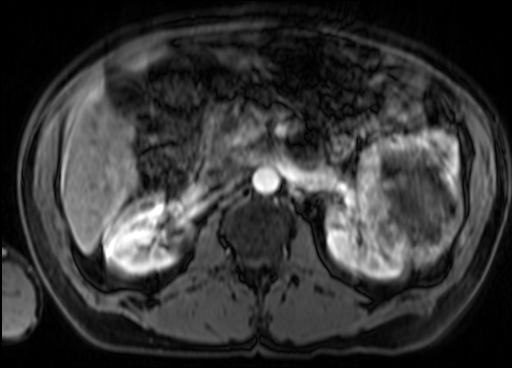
Picture 1: Axial slice of a post-contrast fat-suppressed T1-weighted MRI.
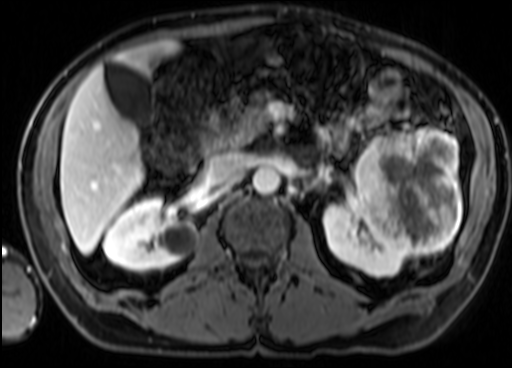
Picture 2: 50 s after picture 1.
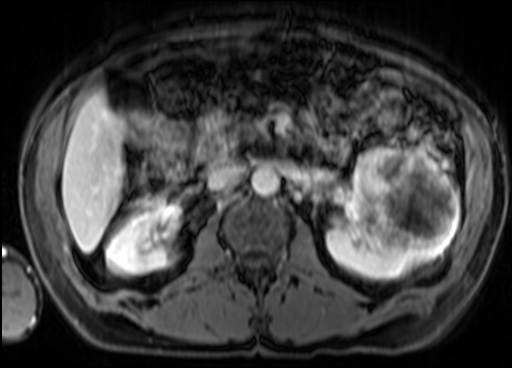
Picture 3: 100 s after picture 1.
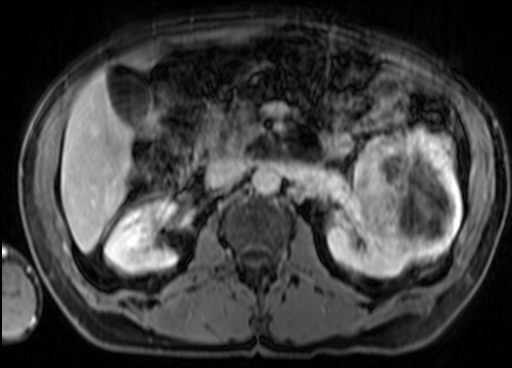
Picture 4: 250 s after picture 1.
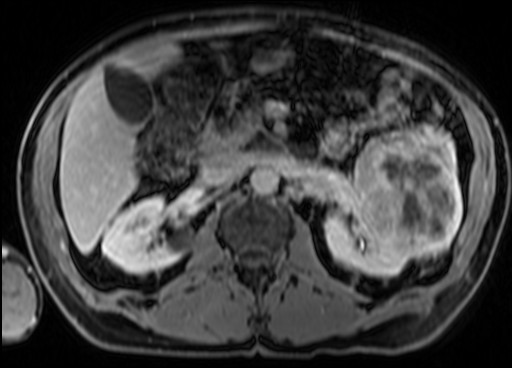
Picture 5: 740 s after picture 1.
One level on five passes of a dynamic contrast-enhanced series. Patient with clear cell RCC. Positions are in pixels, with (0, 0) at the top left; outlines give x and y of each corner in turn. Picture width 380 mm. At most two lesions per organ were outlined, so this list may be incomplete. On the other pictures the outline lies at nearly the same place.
Mass in the left kidney: 98 × 86 mm; <outline>408 128 433 129 449 138 455 156 460 191 459 221 448 243 419 254 395 254 373 237 354 205 356 160 363 144 372 136</outline>.